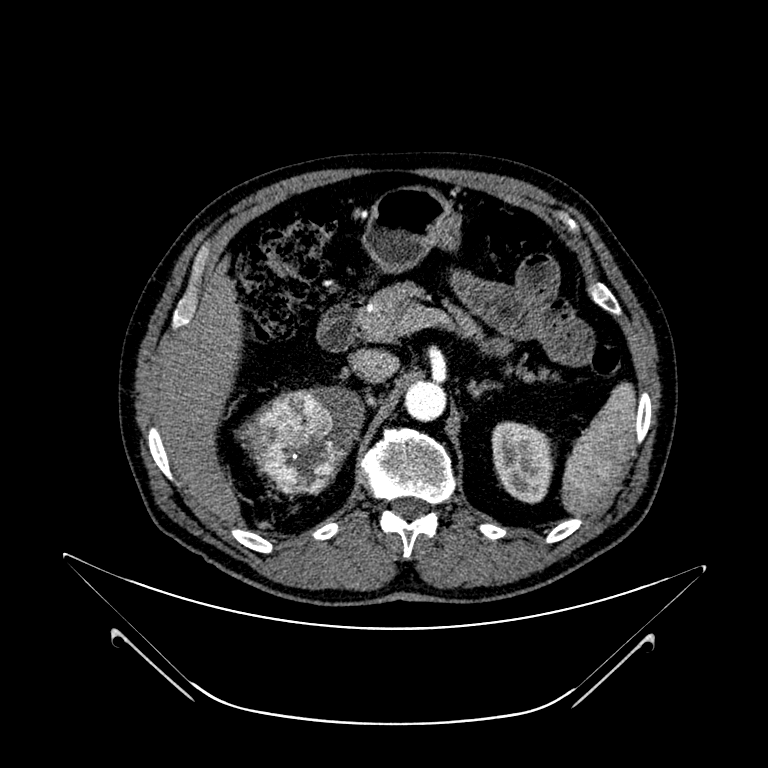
Picture 1: Axial slice of an arterial-phase CT, soft-tissue window (W 300, L 70).
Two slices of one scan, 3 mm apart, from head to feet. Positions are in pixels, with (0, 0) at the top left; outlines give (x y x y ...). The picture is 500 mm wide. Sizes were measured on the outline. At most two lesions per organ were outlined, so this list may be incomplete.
Outlined region in the right kidney: 8.6 × 6.9 cm; outline (318 387 338 387 353 392 362 402 364 413 361 427 336 473 324 489 316 493 285 493 277 490 258 470 236 437 236 427 244 418 283 393).
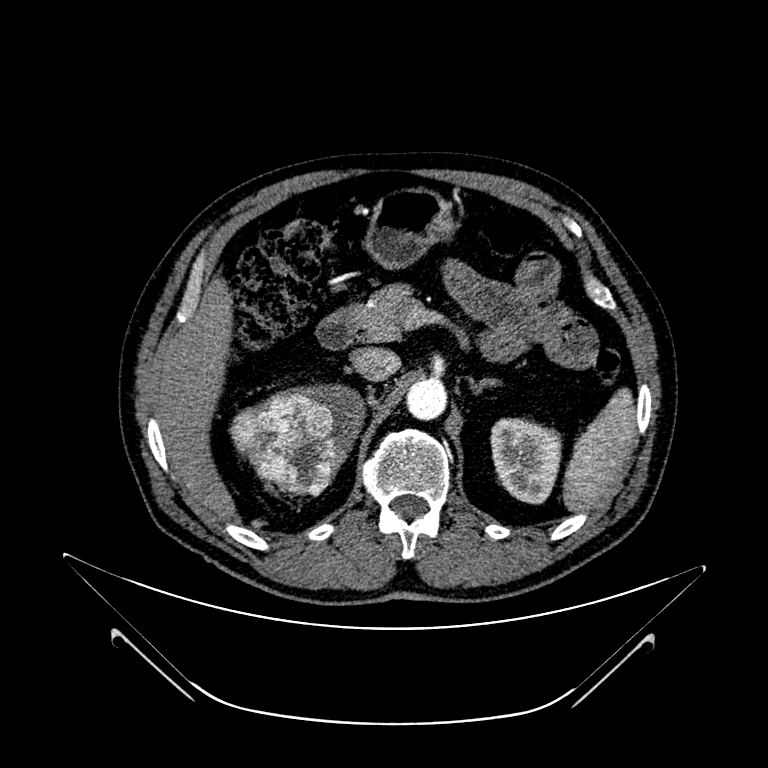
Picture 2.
The picture shows the outlined region in the right kidney, 8.9 × 7.2 cm; outline (332 383 354 390 362 398 364 418 338 471 320 493 312 495 295 493 273 485 248 463 233 442 230 424 246 407 270 395 301 385).